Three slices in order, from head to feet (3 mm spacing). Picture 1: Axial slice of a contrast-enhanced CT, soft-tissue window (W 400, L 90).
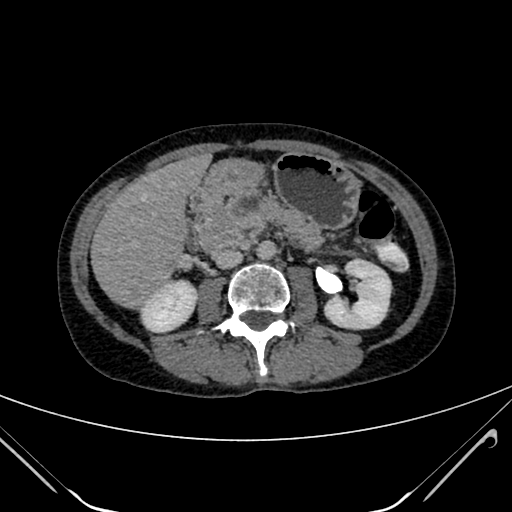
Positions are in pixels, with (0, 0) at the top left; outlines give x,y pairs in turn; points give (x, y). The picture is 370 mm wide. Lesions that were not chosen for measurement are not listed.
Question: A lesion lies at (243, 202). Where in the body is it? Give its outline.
Answer: Tumor in the head of the pancreas, 26 mm in long axis, mean 55 HU; outline (243,192,256,192,263,197,266,204,266,212,263,217,256,219,240,217,234,213,232,207,234,198).
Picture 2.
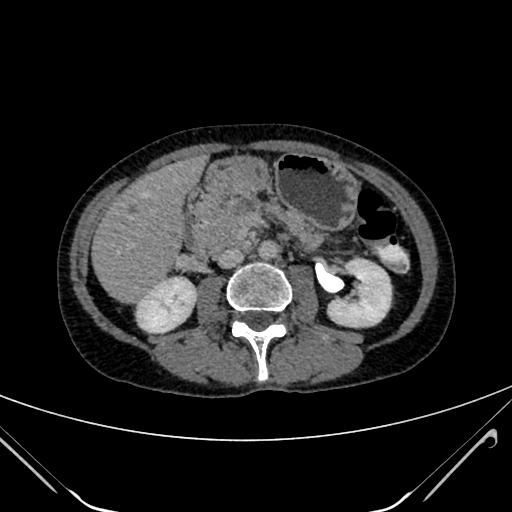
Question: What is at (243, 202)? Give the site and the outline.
Answer: Tumor in the head of the pancreas, 20 × 16 mm, about 60 HU; outline (244,195,253,195,257,197,262,206,260,214,247,215,241,213,237,207,238,199).
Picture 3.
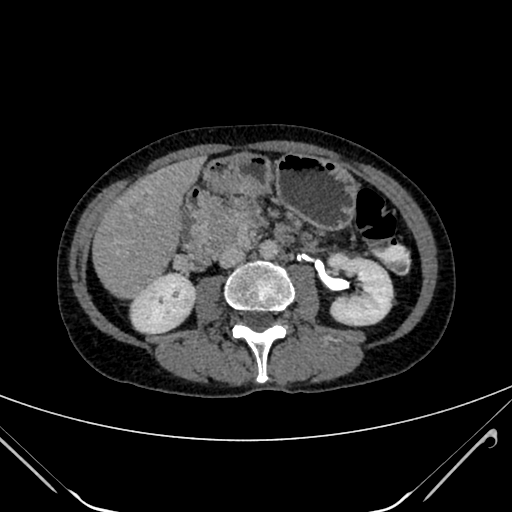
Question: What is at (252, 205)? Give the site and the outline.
Answer: Outer part of the tumor in the head of the pancreas, 12 × 11 mm; outline (249,198,256,199,259,206,258,211,246,211,244,206,245,200).
The tumor in the head of the pancreas proved to be pancreatic ductal adenocarcinoma.